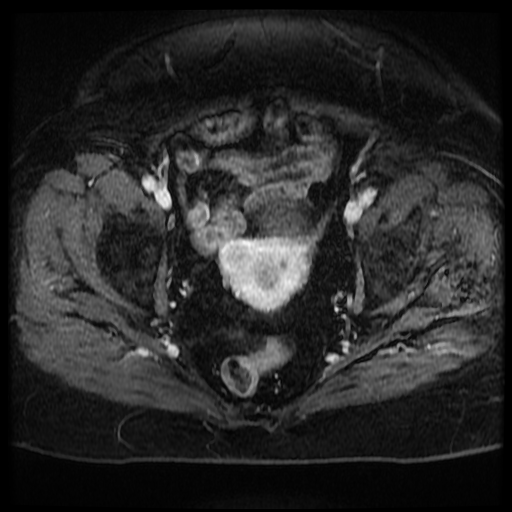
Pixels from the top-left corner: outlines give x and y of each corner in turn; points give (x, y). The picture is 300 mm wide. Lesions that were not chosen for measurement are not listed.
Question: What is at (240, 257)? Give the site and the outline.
Answer: Outlined region in the uterus, 2.2 cm in long axis; <outline>237 239 246 240 250 242 253 250 244 268 235 272 230 272 225 270 220 259 221 249 224 244 231 240</outline>.
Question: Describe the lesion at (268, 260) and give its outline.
Answer: Uterine tumor, 2.8 × 2.3 cm; <outline>273 250 289 252 291 256 290 265 283 279 271 292 261 291 249 276 249 264 251 258 258 253</outline>.
Tissue diagnosis of the uterine tumor: endometrioid adenocarcinoma of the endometrium.
Axial slice of a post-contrast fat-suppressed T1-weighted MRI.